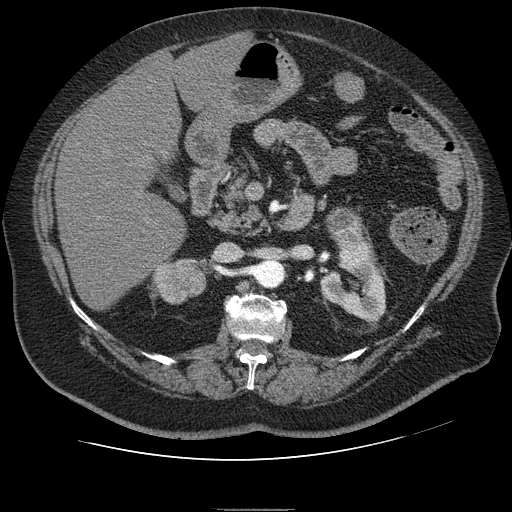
Picture 1: Contrast-enhanced CT, axial slice, soft-tissue window (W 400, L 40).
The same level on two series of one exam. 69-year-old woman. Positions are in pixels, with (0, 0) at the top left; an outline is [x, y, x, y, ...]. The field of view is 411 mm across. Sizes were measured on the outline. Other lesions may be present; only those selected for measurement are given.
FINDINGS:
1. Mass in the right kidney: 44 × 35 mm, averaging 75 HU; outline [166, 263, 192, 265, 205, 274, 206, 289, 200, 296, 191, 297, 180, 304, 169, 304, 157, 292, 154, 283, 155, 273, 159, 266].
2. The edge of the left renal mass is seen (45 × 18 mm); outline [366, 264, 376, 270, 380, 285, 382, 310, 374, 319, 365, 317, 360, 311, 365, 289, 357, 270, 360, 265].
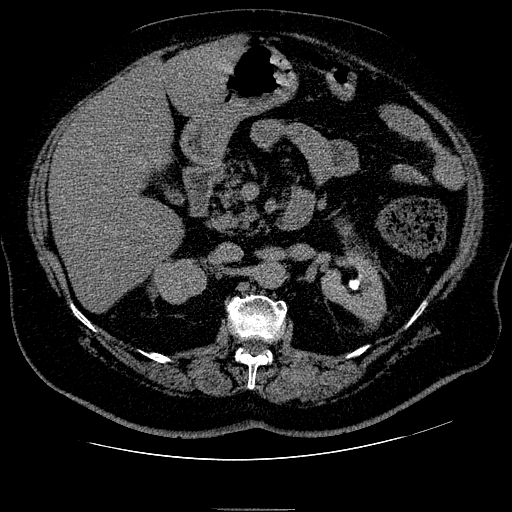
Picture 2: Contrast-enhanced CT (delayed phase), axial slice, soft-tissue window (W 300, L 70).
FINDINGS:
1. The picture shows a mass in the right kidney, 44 × 35 mm, about 60 HU; outline [178, 260, 196, 264, 205, 273, 207, 280, 205, 289, 180, 303, 171, 303, 164, 300, 153, 277, 156, 267, 163, 262].
2. The picture shows a left renal mass, 48 × 22 mm, about 60 HU; outline [367, 269, 374, 269, 379, 275, 386, 300, 385, 312, 378, 325, 374, 328, 365, 326, 360, 309, 362, 294, 359, 280, 362, 271].
Mean attenuation of the mass in the right kidney: 75 HU on picture 1 and 60 HU on picture 2 (delayed phase).
IMPRESSION: Pathology of the mass in the right kidney: renal cell carcinoma of the clear cell type.